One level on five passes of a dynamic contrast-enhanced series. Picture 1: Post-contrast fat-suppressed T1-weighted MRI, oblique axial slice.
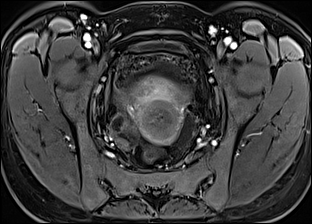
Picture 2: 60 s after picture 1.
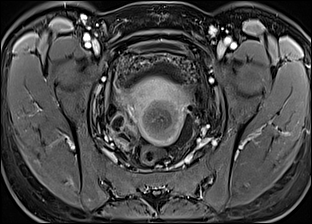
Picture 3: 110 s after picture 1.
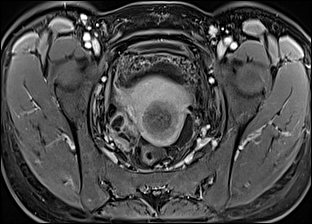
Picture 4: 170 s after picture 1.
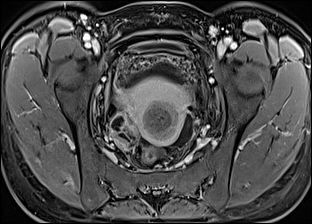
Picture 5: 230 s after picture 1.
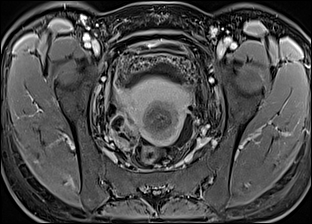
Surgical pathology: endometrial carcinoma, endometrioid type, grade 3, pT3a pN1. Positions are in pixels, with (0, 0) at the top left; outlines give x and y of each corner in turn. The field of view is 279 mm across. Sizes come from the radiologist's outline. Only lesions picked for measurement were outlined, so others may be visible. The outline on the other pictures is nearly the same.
The tumor-bearing uterus is seen (6.3 × 5.5 cm); <outline>149 77 166 79 183 89 188 97 183 126 175 141 167 145 154 144 143 138 127 109 128 89</outline>.